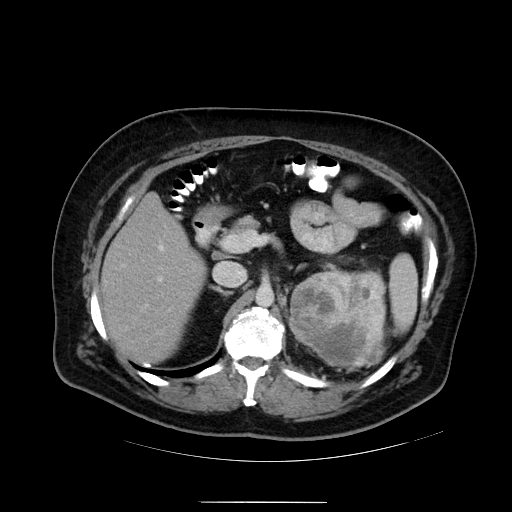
Picture 1: Axial slice of a contrast-enhanced CT, soft-tissue window.
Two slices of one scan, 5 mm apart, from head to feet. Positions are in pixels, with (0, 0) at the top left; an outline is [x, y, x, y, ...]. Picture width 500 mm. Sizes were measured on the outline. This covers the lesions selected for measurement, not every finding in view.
Selected for measurement:
- Tumor in the left kidney: 10.9 × 9.8 cm; outline [324, 272, 377, 273, 382, 279, 384, 288, 384, 348, 383, 357, 376, 363, 369, 365, 337, 366, 328, 362, 294, 334, 289, 322, 291, 299, 295, 287, 312, 275]
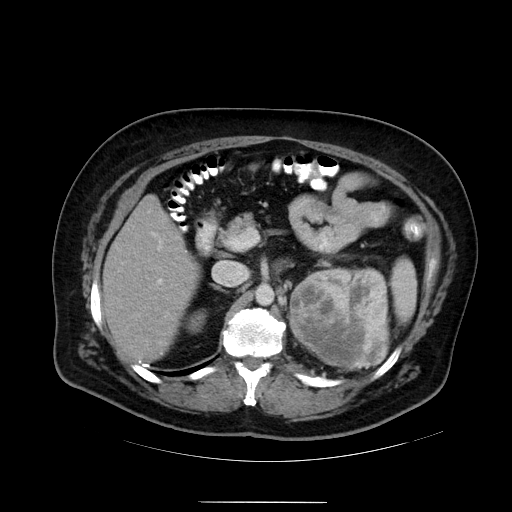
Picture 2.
- Tumor in the left kidney: 11.1 cm in long axis; outline [329, 269, 370, 269, 381, 273, 385, 283, 388, 347, 385, 357, 379, 364, 365, 367, 336, 366, 322, 360, 297, 338, 291, 326, 290, 300, 294, 290, 305, 277]
The tumor in the left kidney proved to be clear cell RCC.